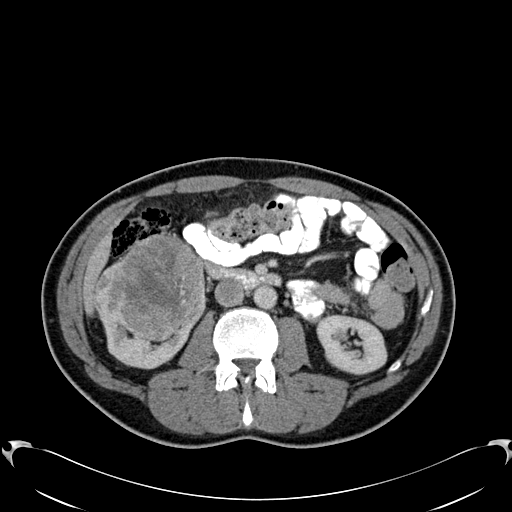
Picture 1: CT, axial slice, soft-tissue window (W 350, L 50). 395 mm wide.
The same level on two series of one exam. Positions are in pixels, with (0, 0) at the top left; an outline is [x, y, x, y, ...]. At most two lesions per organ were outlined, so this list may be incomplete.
Edge of the outlined region in the right kidney: outline [112, 309, 119, 309, 122, 313, 121, 320, 115, 321, 110, 319, 109, 311]. Tumor in the right kidney: 84 × 77 mm, averaging 60 HU; outline [152, 236, 171, 238, 189, 247, 198, 260, 203, 280, 203, 302, 199, 315, 189, 325, 164, 338, 149, 338, 130, 331, 125, 324, 124, 313, 121, 308, 103, 306, 97, 299, 96, 286, 101, 272, 132, 246].
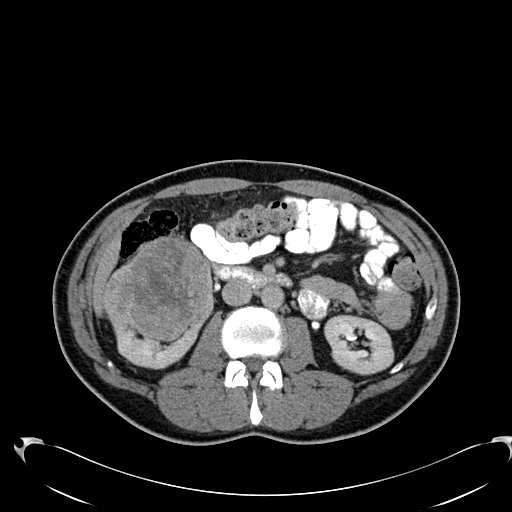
Picture 2: Contrast-enhanced CT (delayed phase), axial slice, soft-tissue window (W 350, L 50), mean of 3 thin slices. 402 mm wide.
A tumor in the right kidney is seen (88 × 74 mm, averaging 55 HU); outline [164, 238, 179, 238, 194, 245, 207, 262, 212, 293, 210, 311, 204, 320, 189, 325, 173, 339, 164, 340, 145, 336, 110, 315, 105, 302, 106, 289, 113, 275, 128, 264, 142, 247].
Mean attenuation of the tumor in the right kidney: 60 HU on picture 1 and 55 HU on picture 2 (delayed phase).
Pathology of the tumor in the right kidney: renal cell carcinoma of the clear cell type.